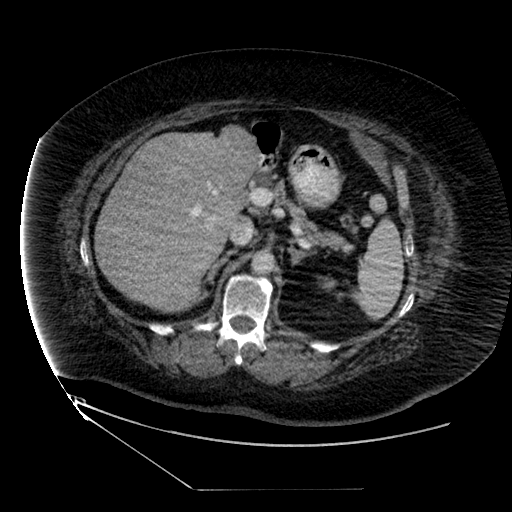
Picture 1: Axial slice of a contrast-enhanced CT, soft-tissue window (W 400, L 90).
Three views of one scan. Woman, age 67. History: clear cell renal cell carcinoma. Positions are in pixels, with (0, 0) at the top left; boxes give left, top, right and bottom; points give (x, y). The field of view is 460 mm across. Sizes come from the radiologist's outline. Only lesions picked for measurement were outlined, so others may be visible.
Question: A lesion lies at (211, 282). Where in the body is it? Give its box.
Answer: Right adrenal lesion (no. 1), 15 × 11 mm; <box>203 279 214 295</box>.
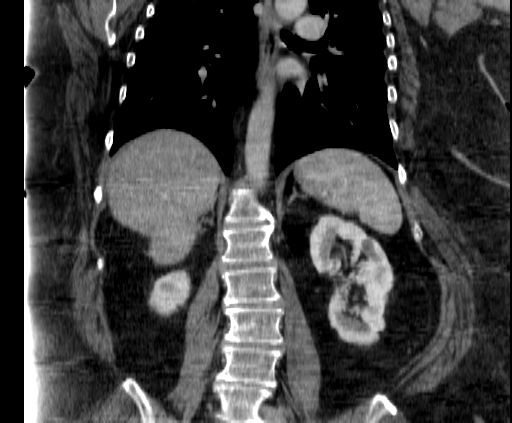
Picture 2: Contrast-enhanced CT, coronal reformat, soft-tissue window (W 400, L 90).
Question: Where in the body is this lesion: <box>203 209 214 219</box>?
Answer: Right adrenal lesion (no. 1), 12 × 9 mm.
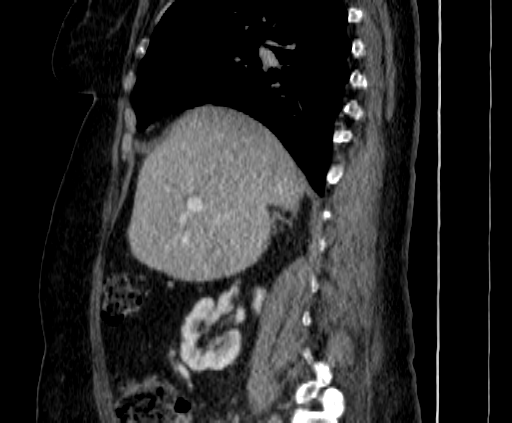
Picture 3: Sagittal reformat of a contrast-enhanced CT, soft-tissue window (W 400, L 90).
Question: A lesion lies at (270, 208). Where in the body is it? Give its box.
Answer: Edge of the right adrenal lesion (no. 2), 6 × 4 mm; <box>268 206 274 210</box>.
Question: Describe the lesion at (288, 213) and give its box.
Answer: Right adrenal lesion (no. 1), 14 mm in long axis; <box>279 209 294 219</box>.
Over the whole scan the right adrenal lesion (no. 1) measures 15 × 11 mm across and 10 mm from top to bottom, about 0.8 mL.